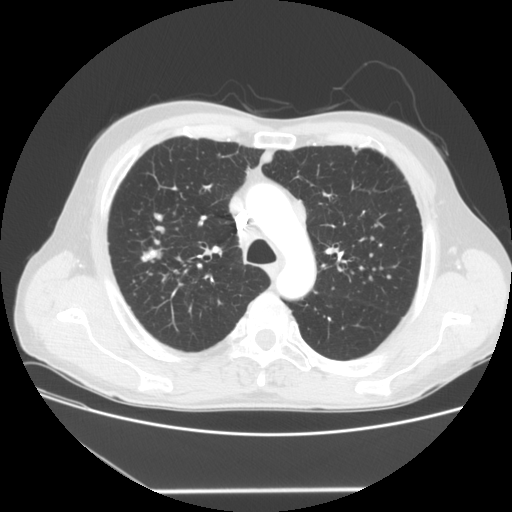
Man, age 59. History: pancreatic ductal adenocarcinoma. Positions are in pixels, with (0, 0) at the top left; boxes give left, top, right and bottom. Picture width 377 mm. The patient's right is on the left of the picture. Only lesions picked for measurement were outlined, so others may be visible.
Selected for measurement: Right pulmonary lesion: 14 × 9 mm; <box>142 249 160 262</box>.
Axial slice of a CT through the chest, lung window (W 1500, L −600).